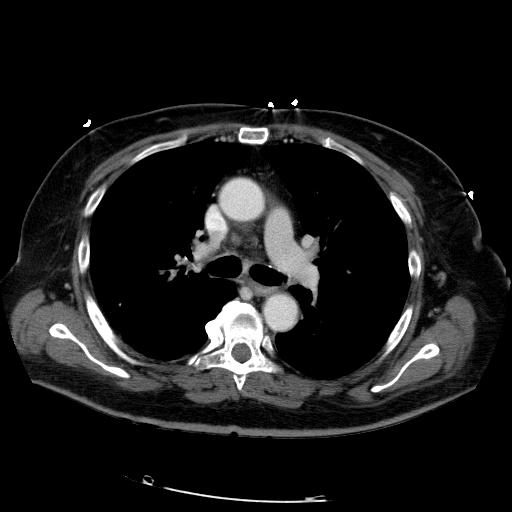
Picture 1: Contrast-enhanced CT, axial slice through the chest, soft-tissue window (W 400, L 90), mean of 3 thin slices.
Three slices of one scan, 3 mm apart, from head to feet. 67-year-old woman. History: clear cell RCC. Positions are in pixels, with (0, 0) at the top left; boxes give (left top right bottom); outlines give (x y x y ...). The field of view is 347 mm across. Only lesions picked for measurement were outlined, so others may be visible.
The edge of the mediastinal lymph node (no. 1) is seen (7 mm in short axis); box (230 233 240 244). The edge of the mediastinal lymph node (no. 2) is seen (7 mm in short axis); outline (244 258 248 258 251 261 246 273 242 273 241 265 242 260).
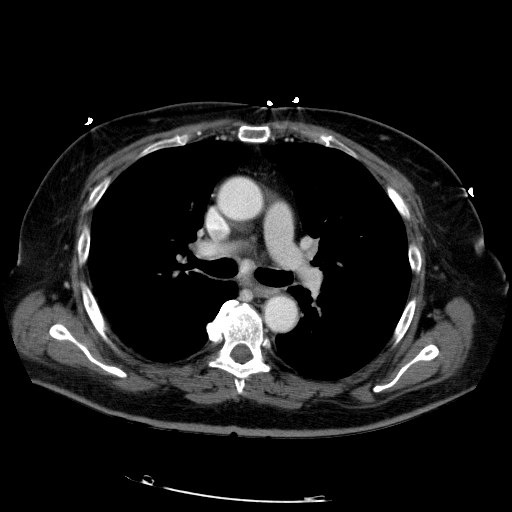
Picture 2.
A mediastinal lymph node (no. 2) is seen (12 mm in short axis, mean 125 HU); outline (245 258 253 259 255 263 255 268 251 274 251 285 249 286 243 286 238 281 237 275 240 261).
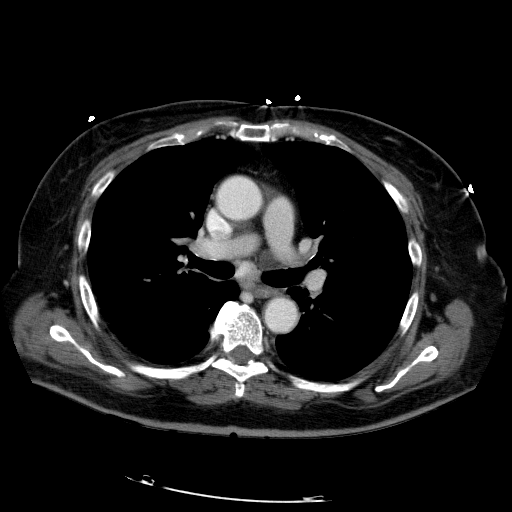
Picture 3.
Mediastinal lymph node (no. 2): 21 × 17 mm, about 125 HU; outline (244 260 251 261 259 268 260 272 260 279 258 283 251 289 244 289 240 287 237 281 235 273 236 269).